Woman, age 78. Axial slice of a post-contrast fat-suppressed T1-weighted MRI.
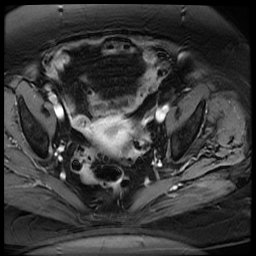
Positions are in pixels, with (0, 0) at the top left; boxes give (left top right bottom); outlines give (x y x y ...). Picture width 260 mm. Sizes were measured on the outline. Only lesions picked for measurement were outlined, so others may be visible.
- Outlined region in the uterus: 1.4 × 1.2 cm; box (91 121 102 133)
- Tumor in the uterus: 2.5 × 1.7 cm; outline (115 122 126 125 127 129 119 132 113 141 108 140 104 133 106 126)
Tissue diagnosis of the tumor in the uterus: endometrial carcinoma, endometrioid type.